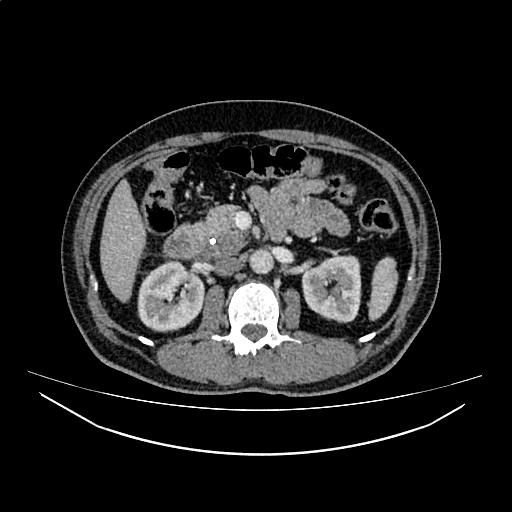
Picture 1: Axial slice of a contrast-enhanced CT, soft-tissue window (W 350, L 50).
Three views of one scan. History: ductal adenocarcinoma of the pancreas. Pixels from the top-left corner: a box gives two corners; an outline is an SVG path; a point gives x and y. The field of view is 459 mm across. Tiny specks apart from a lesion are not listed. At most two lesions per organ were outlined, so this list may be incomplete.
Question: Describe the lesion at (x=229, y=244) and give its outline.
Answer: Tumor in the head of the pancreas, 3.3 cm in long axis, averaging 55 HU; outline M226 230L239 231V244L235 253L222 259L214 258L213 248L221 232Z.
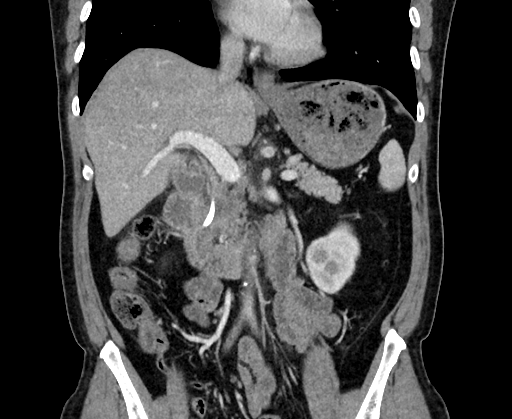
Picture 2: Contrast-enhanced CT, coronal reformat, soft-tissue window (W 350, L 50).
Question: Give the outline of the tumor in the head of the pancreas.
Answer: Outline M230 190H244V196L239 203L241 206L237 210L238 213L234 222H220L215 216V206L217 198Z, 3.6 × 2.4 cm, mean 50 HU.
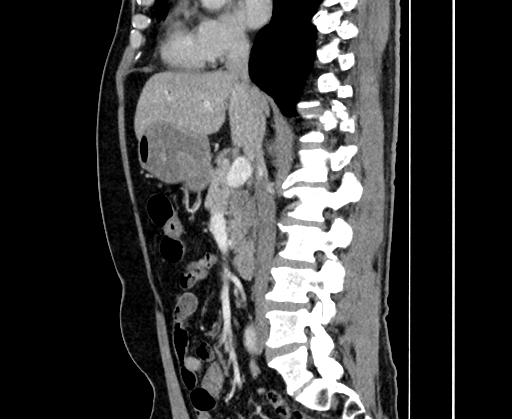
Picture 3: Contrast-enhanced CT, sagittal reformat, soft-tissue window (W 350, L 50).
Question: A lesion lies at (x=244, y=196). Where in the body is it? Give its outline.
Answer: Tumor in the head of the pancreas, 3.3 × 2.2 cm, mean 55 HU; outline M239 190H246L248 192L249 197L256 202L254 206L256 215L253 222L238 221L239 218L233 214L229 208L231 205L228 202L227 197L232 192Z.
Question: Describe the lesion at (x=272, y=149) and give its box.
Answer: Edge of the right adrenal mass, 1.1 × 0.6 cm; box x1=268 y1=146 x2=279 y2=152.
Over the whole scan the tumor in the head of the pancreas measures 3.3 × 2.1 cm across and 3.0 cm from top to bottom, about 11 mL.